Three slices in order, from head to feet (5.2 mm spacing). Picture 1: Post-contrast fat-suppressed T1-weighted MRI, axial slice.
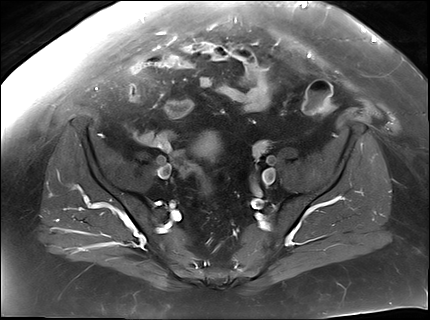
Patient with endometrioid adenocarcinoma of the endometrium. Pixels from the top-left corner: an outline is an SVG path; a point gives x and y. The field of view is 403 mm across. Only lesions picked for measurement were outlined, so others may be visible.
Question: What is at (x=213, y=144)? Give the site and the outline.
Answer: Outer part of the uterus, 3.1 × 2.9 cm; outline M208 129L215 130L220 137L222 146L219 157L215 160L201 159L195 156L192 150V144L203 131Z.
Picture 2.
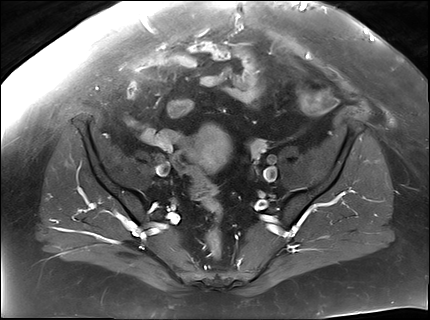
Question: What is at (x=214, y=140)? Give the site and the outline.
Answer: Edge of the uterus, 5.1 × 4.7 cm; outline M213 122L227 131L232 139L233 148L232 155L227 163L216 173L210 174L183 153L180 144L184 136L195 133L205 123Z.
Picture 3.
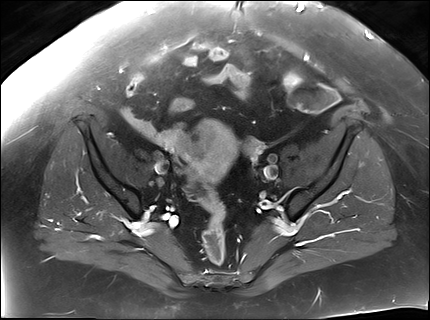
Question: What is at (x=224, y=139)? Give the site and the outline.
Answer: Uterus, 6.4 × 5.7 cm; outline M204 118H214L224 123L234 135L237 145V156L218 184L206 181L177 154L175 146L180 132L193 131L197 122Z.